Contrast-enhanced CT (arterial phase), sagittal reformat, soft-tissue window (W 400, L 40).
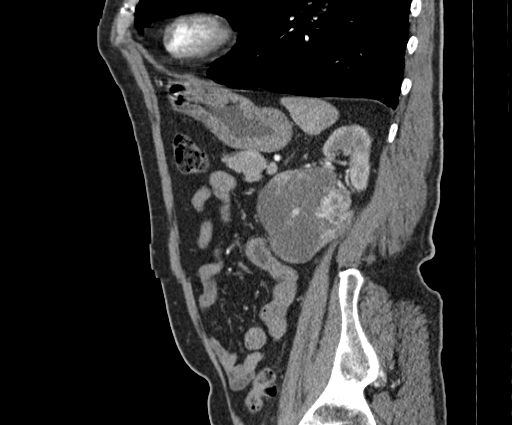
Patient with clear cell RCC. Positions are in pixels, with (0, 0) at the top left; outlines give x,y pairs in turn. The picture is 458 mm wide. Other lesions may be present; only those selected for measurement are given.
FINDINGS: Left renal mass: 92 × 84 mm, mean 35 HU; outline (320,167,329,169,335,173,336,187,349,191,349,208,352,215,348,229,320,249,309,260,300,263,285,261,274,253,270,236,259,219,257,203,260,191,270,178,283,171).